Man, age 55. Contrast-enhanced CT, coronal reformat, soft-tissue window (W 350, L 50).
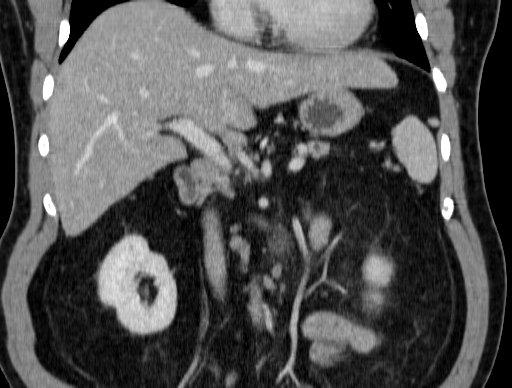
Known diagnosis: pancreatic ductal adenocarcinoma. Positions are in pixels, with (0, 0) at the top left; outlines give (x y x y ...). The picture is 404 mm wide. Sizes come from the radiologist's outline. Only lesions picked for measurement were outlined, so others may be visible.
FINDINGS: The picture shows a lymph node, 1.1 cm in short axis, about 80 HU; outline (223 129 237 129 247 135 248 141 244 144 225 142 217 132).